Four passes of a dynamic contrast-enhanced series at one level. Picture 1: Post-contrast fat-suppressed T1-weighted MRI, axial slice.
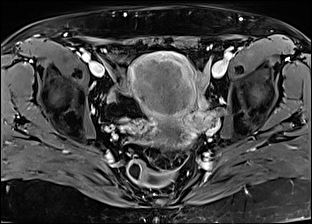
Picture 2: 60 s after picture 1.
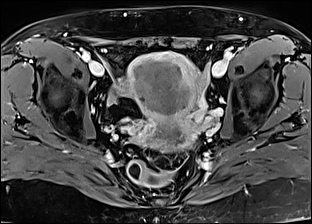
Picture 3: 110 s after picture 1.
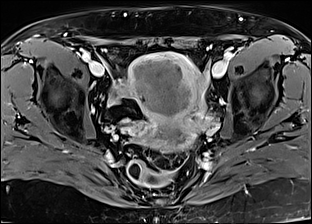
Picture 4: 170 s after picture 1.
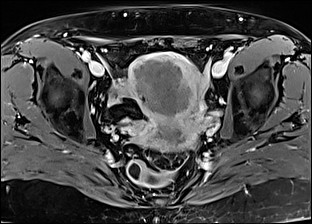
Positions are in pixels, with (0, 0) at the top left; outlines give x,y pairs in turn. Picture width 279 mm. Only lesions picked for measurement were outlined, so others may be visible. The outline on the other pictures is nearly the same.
FINDINGS: The uterus (wall and tumor together) is seen (7.1 × 6.2 cm); outline (171,51,181,54,196,66,201,80,194,109,190,115,176,121,155,120,142,112,127,85,128,67,140,56,153,52).
IMPRESSION: The tumor in the uterus proved to be endometrioid adenocarcinoma of the endometrium.